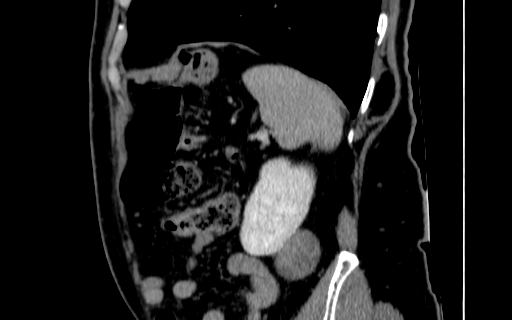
Sagittal reformat of a contrast-enhanced CT, soft-tissue window.
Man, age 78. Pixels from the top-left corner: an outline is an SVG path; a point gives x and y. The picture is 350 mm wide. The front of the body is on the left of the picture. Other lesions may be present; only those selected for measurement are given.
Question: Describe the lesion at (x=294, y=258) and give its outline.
Answer: Left renal mass, 38 × 29 mm; outline M299 229L311 231L316 237L320 248L317 263L312 272L299 280H286L277 272L275 266L277 248L284 237Z.
Pathology of the left renal mass: clear cell RCC.